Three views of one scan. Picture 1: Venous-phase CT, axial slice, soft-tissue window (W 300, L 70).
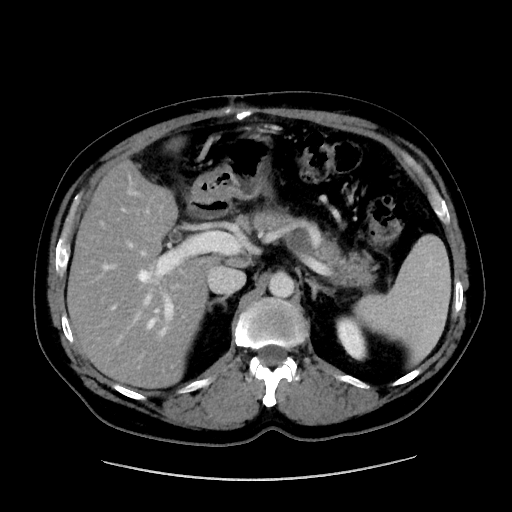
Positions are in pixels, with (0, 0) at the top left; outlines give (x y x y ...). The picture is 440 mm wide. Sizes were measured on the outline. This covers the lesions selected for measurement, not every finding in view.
A peripancreatic lymph node is seen (2.5 × 1.1 cm, averaging 75 HU); outline (229 256 249 256 251 257 250 264 243 268 237 265 225 265 223 261 223 259).
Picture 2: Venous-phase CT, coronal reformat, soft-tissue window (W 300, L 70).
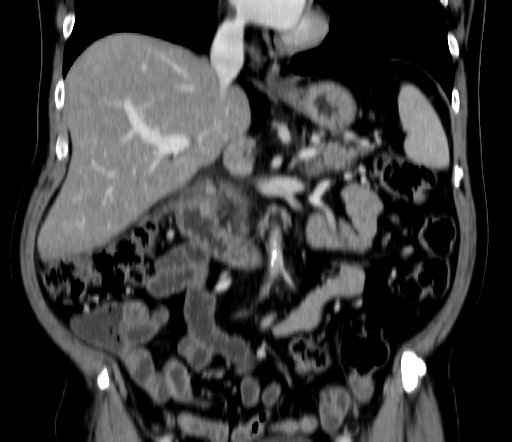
Peripancreatic lymph node: 2.9 cm in short axis, mean 80 HU; outline (229 143 252 143 250 150 254 156 251 173 248 176 232 173 224 167 223 149).
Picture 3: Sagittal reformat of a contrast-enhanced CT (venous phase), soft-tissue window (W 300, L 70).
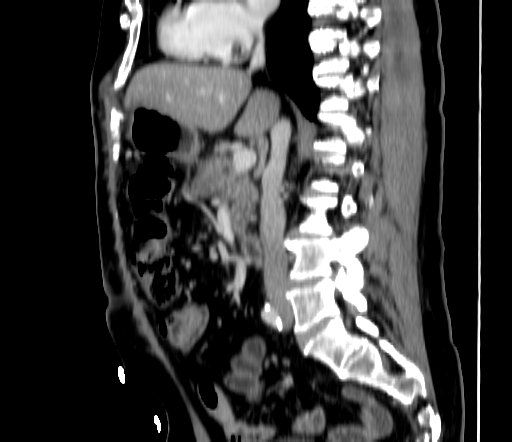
The picture shows a peripancreatic lymph node, 1.0 cm in short axis, averaging 90 HU; outline (266 142 268 144 264 167 259 176 252 176 260 156 256 150 257 143).
Whole peripancreatic lymph node: 2.9 × 1.1 cm across and 3.0 cm from top to bottom; volume about 4.6 mL.